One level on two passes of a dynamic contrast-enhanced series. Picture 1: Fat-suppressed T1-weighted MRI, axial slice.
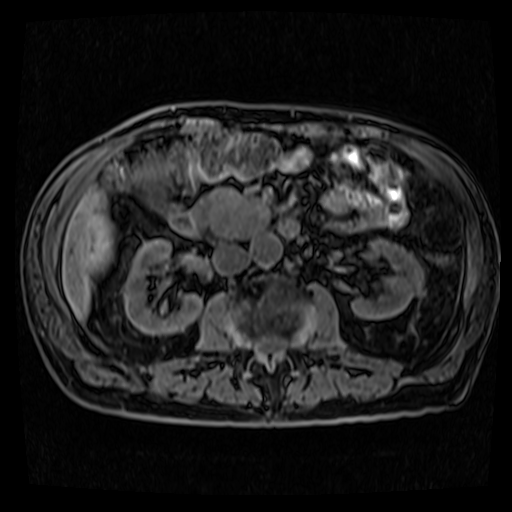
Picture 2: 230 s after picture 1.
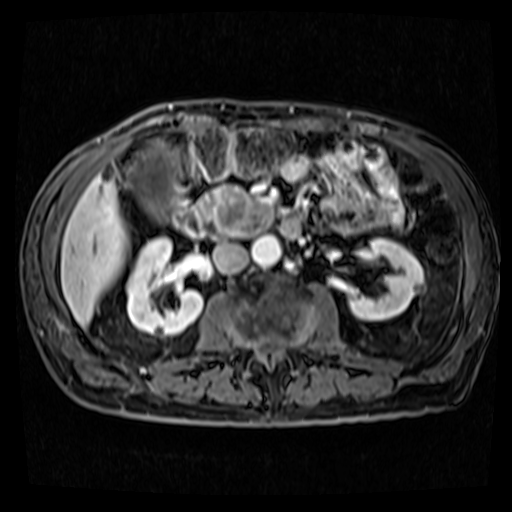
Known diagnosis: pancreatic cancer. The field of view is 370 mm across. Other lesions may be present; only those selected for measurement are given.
- Tumor in the pancreas: 50 × 35 mm
Signal of the tumor in the pancreas, relative to picture 1: 1.6× on picture 2.